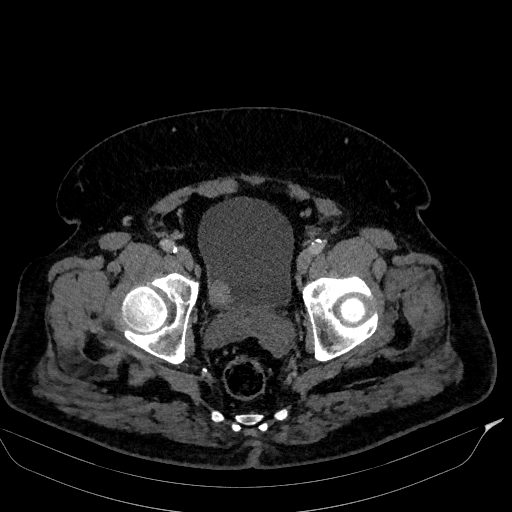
Picture 1: Venous-phase CT, axial slice, soft-tissue window (W 400, L 90).
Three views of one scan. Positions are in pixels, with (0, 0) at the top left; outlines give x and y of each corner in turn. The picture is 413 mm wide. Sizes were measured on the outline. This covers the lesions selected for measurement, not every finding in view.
Lesion in the urinary bladder: 2.1 × 1.8 cm; <outline>218 280 224 282 228 286 231 297 225 304 217 306 213 305 210 300 209 289 213 281</outline>.
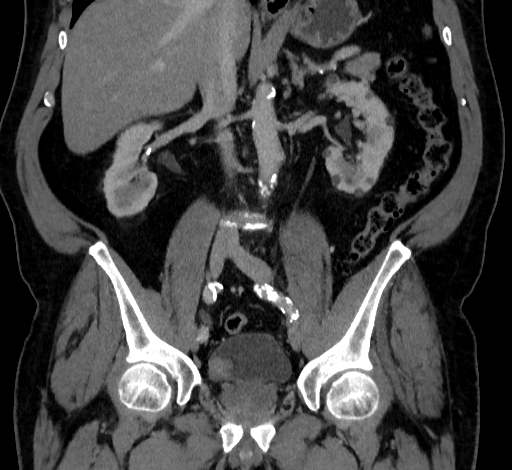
Picture 2: Contrast-enhanced CT (venous phase), coronal reformat, soft-tissue window.
A lesion in the urinary bladder is seen (2.1 × 1.9 cm); <outline>213 357 227 358 232 365 229 375 215 380 209 374 209 360</outline>. The edge of the mass in the left kidney is seen (2.2 × 1.3 cm); <outline>370 97 378 98 382 101 386 112 382 115 370 112 365 109 362 101</outline>.
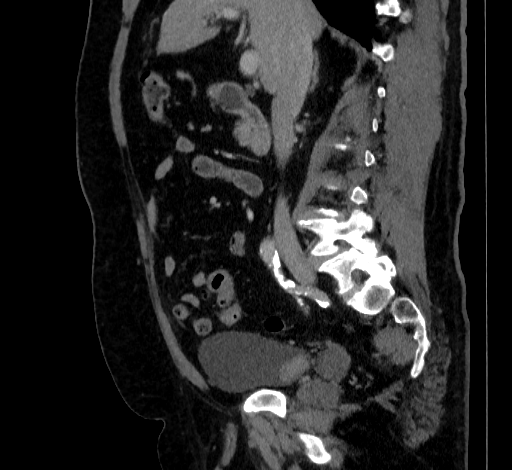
Picture 3: Venous-phase CT, sagittal reformat, soft-tissue window.
Lesion in the urinary bladder: 2.8 × 1.6 cm; <outline>297 354 306 354 308 366 302 374 293 380 283 380 280 378 279 373 288 360</outline>.
Over the whole scan the lesion in the urinary bladder measures 2.1 × 1.8 × 2.2 cm (long axis, short axis, height), about 4.3 mL.